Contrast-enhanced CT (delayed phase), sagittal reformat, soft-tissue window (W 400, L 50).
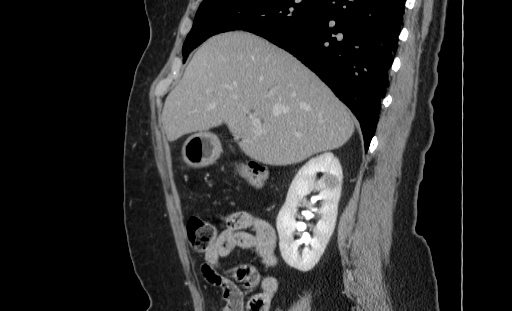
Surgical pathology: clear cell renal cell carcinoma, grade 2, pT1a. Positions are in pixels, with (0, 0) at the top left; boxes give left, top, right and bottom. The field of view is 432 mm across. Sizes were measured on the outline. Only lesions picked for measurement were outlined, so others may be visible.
A right renal mass is seen (15 × 13 mm, mean 85 HU); <box>323 173 340 189</box>.